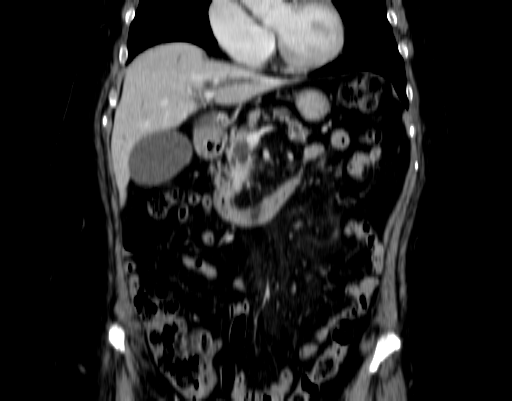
Coronal reformat of a contrast-enhanced CT, soft-tissue window (W 300, L 70).
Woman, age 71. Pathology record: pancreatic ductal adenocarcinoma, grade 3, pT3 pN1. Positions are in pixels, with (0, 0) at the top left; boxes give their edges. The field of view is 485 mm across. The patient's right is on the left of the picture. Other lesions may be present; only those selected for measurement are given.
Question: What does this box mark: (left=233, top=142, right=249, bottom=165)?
Answer: Pancreatic head mass, 2.5 × 1.5 cm.